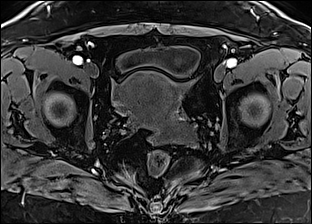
Picture 1: Axial slice of a fat-suppressed T1-weighted MRI.
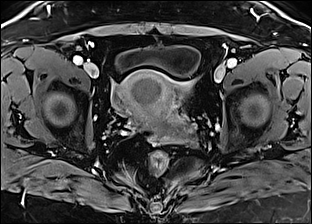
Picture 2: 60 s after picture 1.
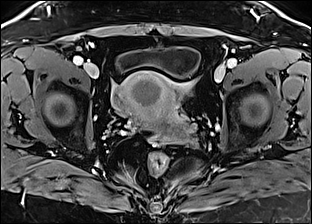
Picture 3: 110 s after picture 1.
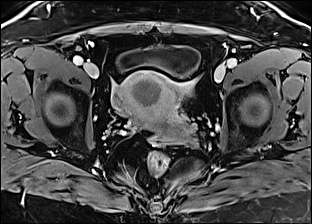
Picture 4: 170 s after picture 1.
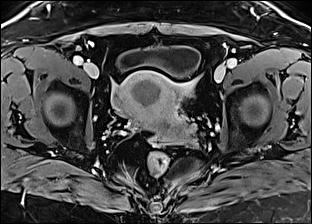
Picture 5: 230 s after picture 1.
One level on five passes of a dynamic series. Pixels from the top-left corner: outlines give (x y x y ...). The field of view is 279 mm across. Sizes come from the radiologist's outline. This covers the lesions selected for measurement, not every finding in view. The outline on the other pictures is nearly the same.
FINDINGS: The uterus (wall and tumor together) is seen (50 × 46 mm); outline (148 70 164 76 174 89 171 108 157 120 143 121 127 111 119 97 121 83 135 72).
Signal of the uterus (wall and tumor together), relative to picture 1: 1.8× on picture 2, 1.9× on picture 3, 1.9× on picture 4 and 1.9× on picture 5.
IMPRESSION: Tissue diagnosis of the tumor in the uterus: endometrioid endometrial carcinoma.